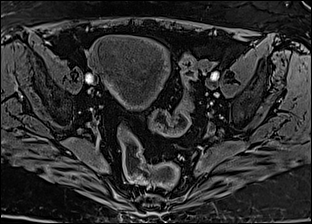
Picture 1: Axial slice of a post-contrast fat-suppressed T1-weighted MRI.
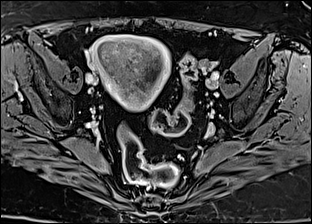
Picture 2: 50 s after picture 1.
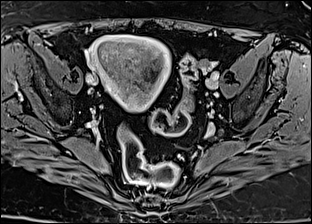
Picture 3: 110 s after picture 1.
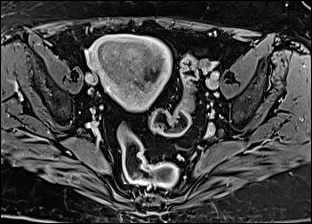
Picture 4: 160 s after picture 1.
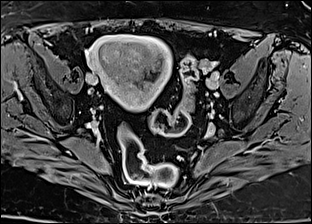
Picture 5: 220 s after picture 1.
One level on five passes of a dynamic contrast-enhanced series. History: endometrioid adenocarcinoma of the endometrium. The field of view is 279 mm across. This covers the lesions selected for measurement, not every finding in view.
The picture shows the uterus (wall and tumor together), 77 mm in long axis.
Signal of the uterus (wall and tumor together), relative to picture 1: 2.2× on picture 2, 2.3× on picture 3, 2.3× on picture 4 and 2.4× on picture 5.